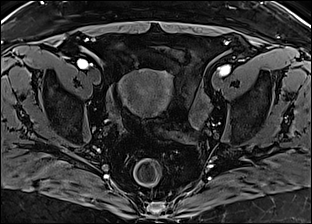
Picture 1: Fat-suppressed T1-weighted MRI, axial slice.
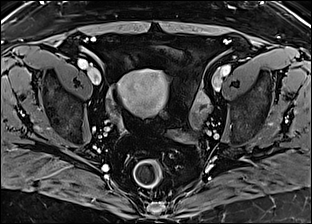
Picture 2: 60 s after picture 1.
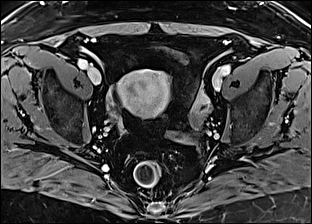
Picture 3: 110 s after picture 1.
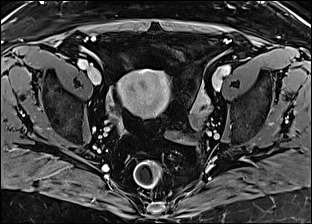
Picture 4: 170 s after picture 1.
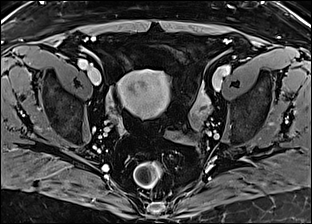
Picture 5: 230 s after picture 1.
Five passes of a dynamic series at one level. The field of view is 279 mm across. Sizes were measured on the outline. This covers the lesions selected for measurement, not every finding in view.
- Uterus with the tumor inside it: 4.8 × 4.5 cm
Signal of the uterus with the tumor inside it, relative to picture 1: 1.8× on picture 2, 1.9× on picture 3, 1.9× on picture 4 and 1.9× on picture 5.
Tissue diagnosis of the tumor in the uterus: endometrioid adenocarcinoma of the endometrium.